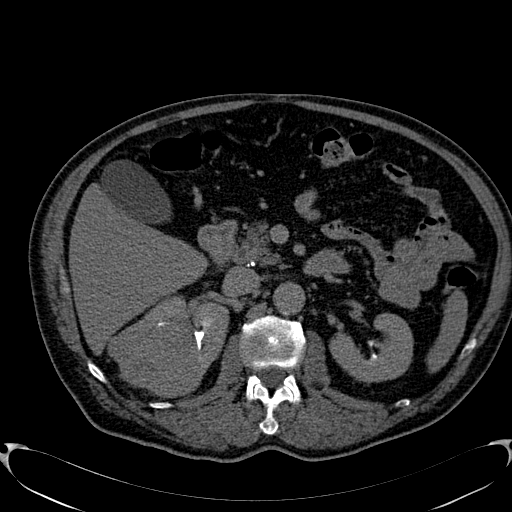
Picture 1: Axial slice of a delayed-phase CT, soft-tissue window (W 450, L 110), mean of 3 thin slices.
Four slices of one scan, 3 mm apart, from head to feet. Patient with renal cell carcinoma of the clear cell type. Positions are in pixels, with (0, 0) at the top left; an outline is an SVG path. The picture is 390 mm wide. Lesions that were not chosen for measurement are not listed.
The picture shows a mass in the right kidney, 7.5 × 5.7 cm; outline M172 320L183 324L192 334L199 362L197 385L191 392L177 397L161 395L124 381L118 362L109 352L111 339L122 330L138 323Z.
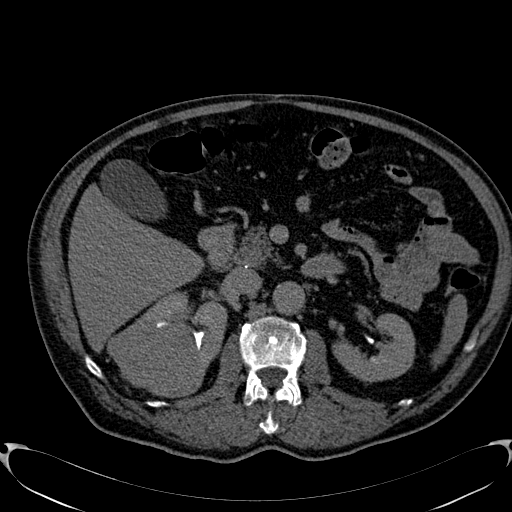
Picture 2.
A mass in the right kidney is seen (7.8 cm in long axis); outline M151 322L187 324L199 356V386L190 394L174 397L129 384L122 378L116 361L108 349L109 338L120 331Z.
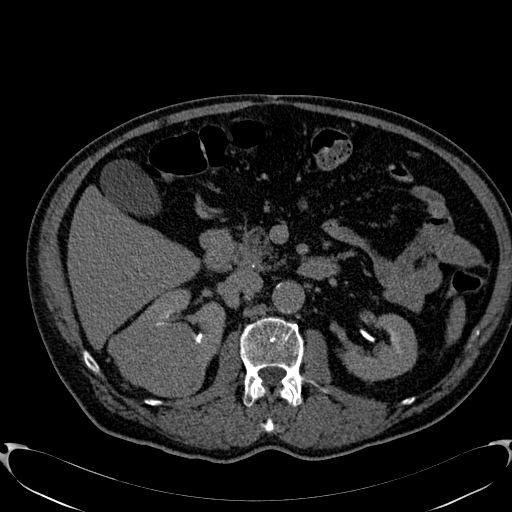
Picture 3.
A mass in the right kidney is seen (7.8 × 5.7 cm); outline M182 322L189 326L202 358L204 376L198 390L184 396L162 394L129 382L108 348L110 339L129 326Z.
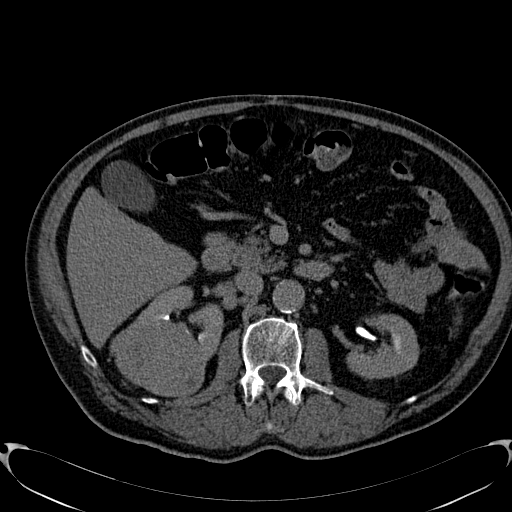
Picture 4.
A mass in the right kidney is seen (7.7 cm in long axis); outline M149 319H164L185 327L193 333L202 353L204 376L201 388L186 396H168L130 381L119 370L112 354V341L115 335L134 323Z.